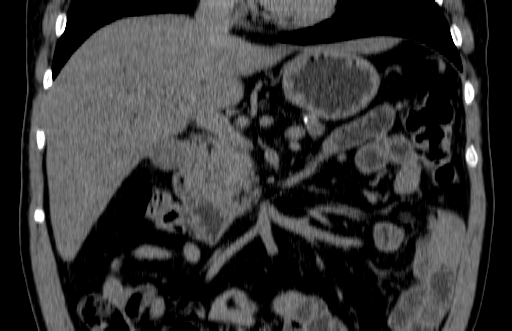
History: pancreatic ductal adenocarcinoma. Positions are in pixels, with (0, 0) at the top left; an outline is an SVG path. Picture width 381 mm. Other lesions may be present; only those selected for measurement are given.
[{"finding": "pancreatic head mass", "details": "28 × 19 mm, mean 45 HU", "outline": "M209 159H218L224 162L227 167L226 176L223 181L228 189L217 195L211 190L202 176L201 167Z"}]
CT, coronal reformat, soft-tissue window (W 300, L 70).